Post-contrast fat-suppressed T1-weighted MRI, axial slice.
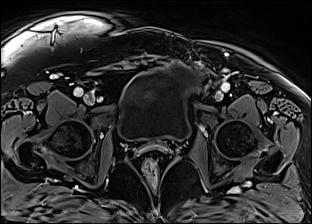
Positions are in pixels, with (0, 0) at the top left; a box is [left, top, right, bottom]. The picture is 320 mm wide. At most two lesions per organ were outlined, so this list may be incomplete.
[{"finding": "edge of the uterus", "details": "11 × 9 mm", "box": "[144, 92, 153, 100]"}]